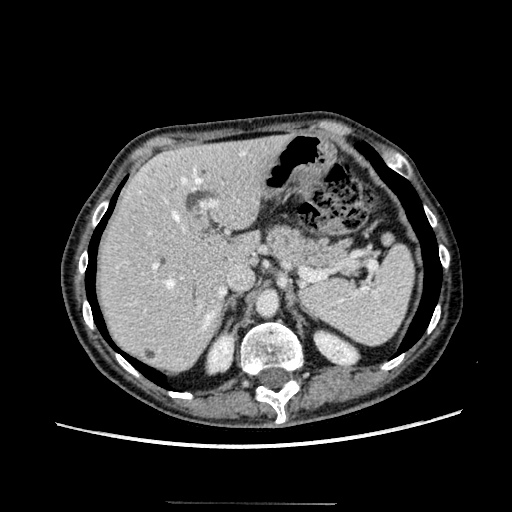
Picture 1: Axial slice of a contrast-enhanced CT (venous phase), soft-tissue window (W 350, L 50).
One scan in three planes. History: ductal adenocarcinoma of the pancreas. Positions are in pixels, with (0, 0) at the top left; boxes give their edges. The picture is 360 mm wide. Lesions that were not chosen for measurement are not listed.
FINDINGS: A lesion in the liver is seen (10 × 8 mm); box (left=143, top=346, right=155, bottom=359).
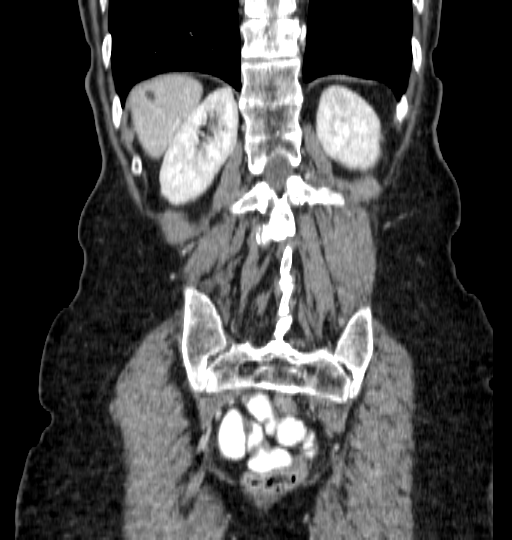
Picture 2: Venous-phase CT, coronal reformat, soft-tissue window (W 350, L 50).
FINDINGS: A lesion in the liver is seen (11 mm in long axis); box (left=144, top=91, right=156, bottom=101).
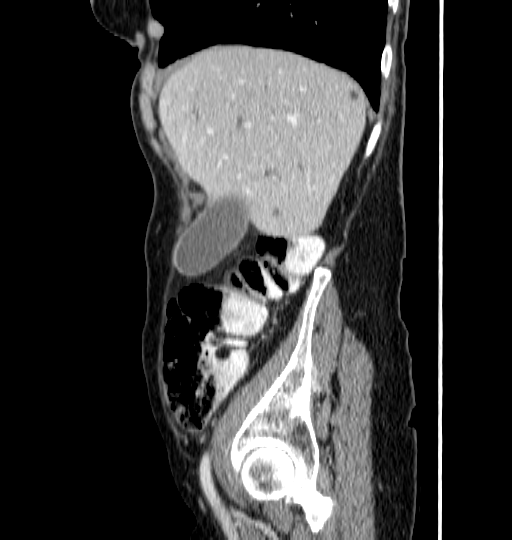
Picture 3: Sagittal reformat of a venous-phase CT, soft-tissue window.
FINDINGS: The picture shows a lesion in the liver, 9 × 8 mm; box (left=347, top=91, right=359, bottom=101).
Over the whole scan the lesion in the liver measures 10 × 8 × 8 mm (long axis, short axis, height), about 0.4 mL.